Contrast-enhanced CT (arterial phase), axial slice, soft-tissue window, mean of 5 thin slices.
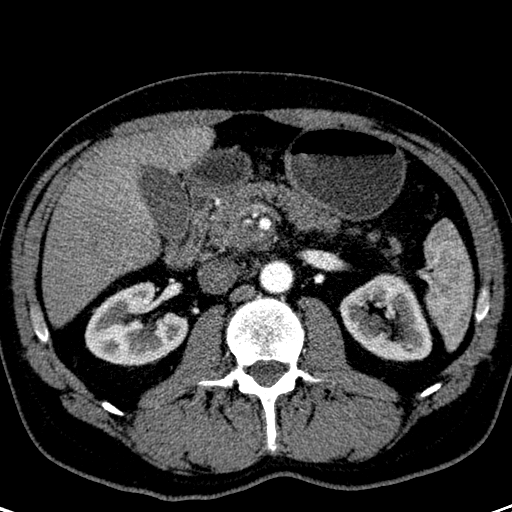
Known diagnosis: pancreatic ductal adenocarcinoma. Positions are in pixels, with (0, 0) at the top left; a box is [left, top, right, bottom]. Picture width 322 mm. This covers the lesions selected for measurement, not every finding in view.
Tumor in the head of the pancreas: 34 mm in long axis; box [212, 194, 250, 247].